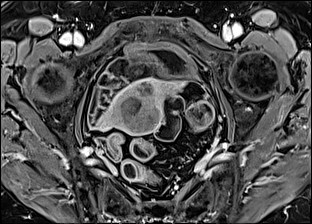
Picture 1: Post-contrast fat-suppressed T1-weighted MRI, oblique axial slice.
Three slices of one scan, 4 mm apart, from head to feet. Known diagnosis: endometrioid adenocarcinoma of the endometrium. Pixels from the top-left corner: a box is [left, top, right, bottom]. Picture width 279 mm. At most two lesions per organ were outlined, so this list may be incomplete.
FINDINGS: Uterus (wall and tumor together): 58 × 47 mm; box [108, 78, 163, 135].
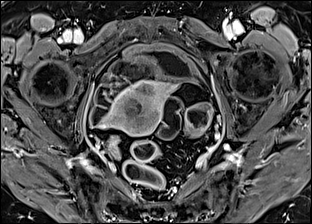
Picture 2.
FINDINGS: The picture shows the uterus (wall and tumor together), 61 × 46 mm; box [108, 81, 167, 136].
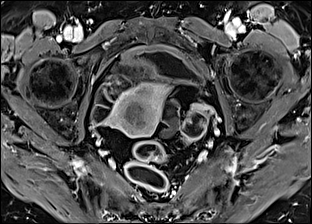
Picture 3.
FINDINGS: The picture shows the uterus (wall and tumor together), 60 × 45 mm; box [109, 84, 167, 137].